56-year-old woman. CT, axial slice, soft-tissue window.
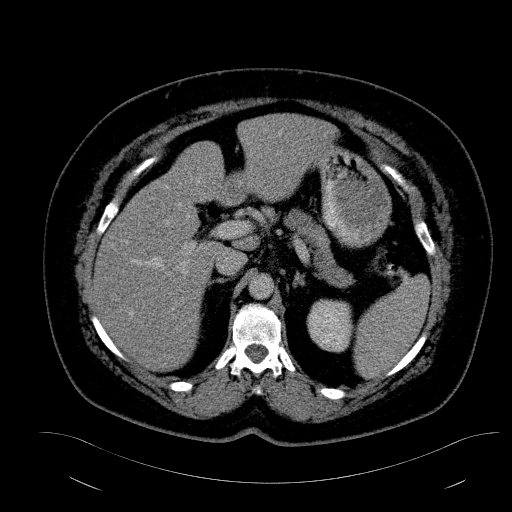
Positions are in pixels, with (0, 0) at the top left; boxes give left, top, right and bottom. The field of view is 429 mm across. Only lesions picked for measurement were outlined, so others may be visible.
FINDINGS: A perihepatic lymph node is seen (2.5 × 1.2 cm); <box>231 235 260 250</box>.